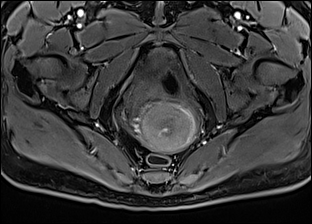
Picture 1: Post-contrast fat-suppressed T1-weighted MRI, oblique axial slice.
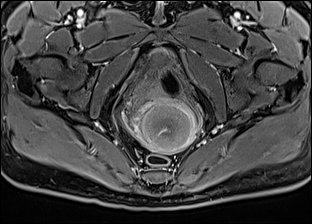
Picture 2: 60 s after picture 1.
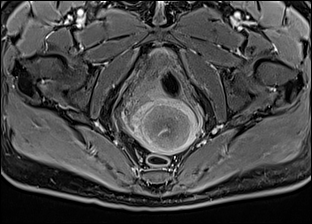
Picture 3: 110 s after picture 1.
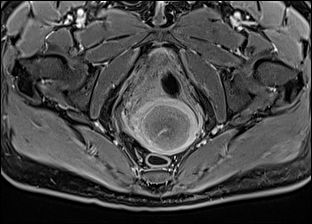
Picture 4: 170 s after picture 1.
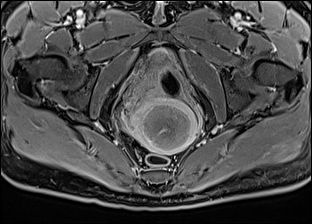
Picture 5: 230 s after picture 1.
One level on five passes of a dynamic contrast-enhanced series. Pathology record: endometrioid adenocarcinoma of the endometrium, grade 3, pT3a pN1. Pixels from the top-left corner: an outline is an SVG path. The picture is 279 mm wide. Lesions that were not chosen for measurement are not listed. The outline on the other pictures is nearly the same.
- Uterus (wall and tumor together): 58 × 51 mm; outline M156 100L180 101L192 112L196 121V131L183 150L168 155L160 154L146 148L136 135L133 119L137 109Z